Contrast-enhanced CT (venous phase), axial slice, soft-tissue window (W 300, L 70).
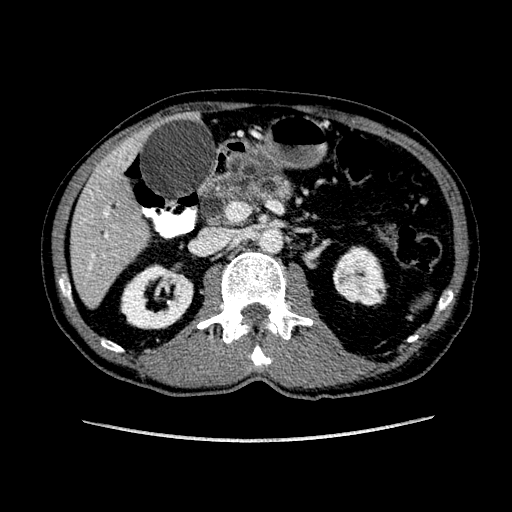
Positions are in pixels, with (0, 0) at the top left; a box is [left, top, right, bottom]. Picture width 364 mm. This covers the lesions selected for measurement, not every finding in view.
[{"finding": "pancreatic mass", "details": "3.5 cm in long axis, about 35 HU", "box": "[226, 159, 273, 190]"}]